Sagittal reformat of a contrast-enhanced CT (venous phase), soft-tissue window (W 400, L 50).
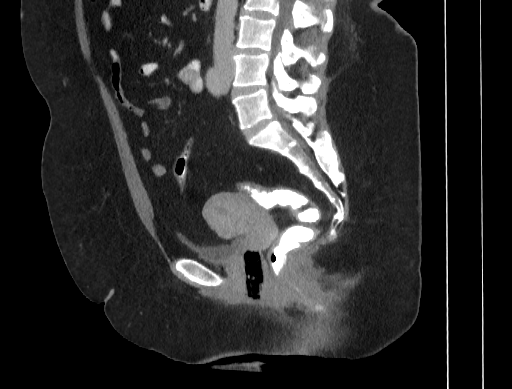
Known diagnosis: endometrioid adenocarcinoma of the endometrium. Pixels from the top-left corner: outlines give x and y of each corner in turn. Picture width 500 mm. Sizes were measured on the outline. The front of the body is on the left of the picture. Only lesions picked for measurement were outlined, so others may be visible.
- Uterus with the tumor inside it: 77 mm in long axis, averaging 65 HU; <outline>220 192 245 194 260 210 269 211 276 229 271 243 263 251 242 251 247 245 245 235 229 239 219 236 202 216 206 200</outline>